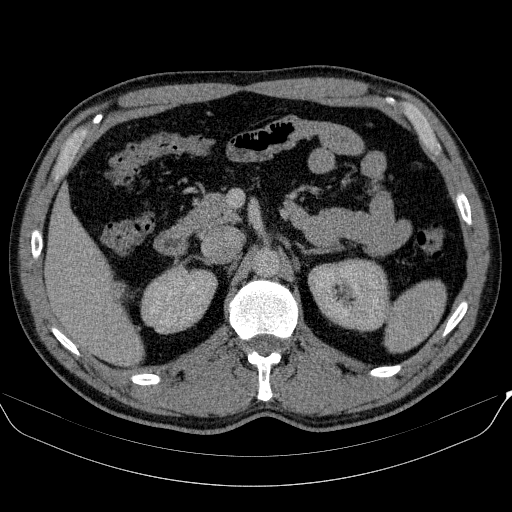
Picture 1: Contrast-enhanced CT, axial slice, soft-tissue window (W 360, L 60).
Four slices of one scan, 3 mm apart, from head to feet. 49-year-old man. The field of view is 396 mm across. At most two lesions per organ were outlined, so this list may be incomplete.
Measured lesion: The outer part of the tumor in the right kidney is seen (1.5 × 1.1 cm).
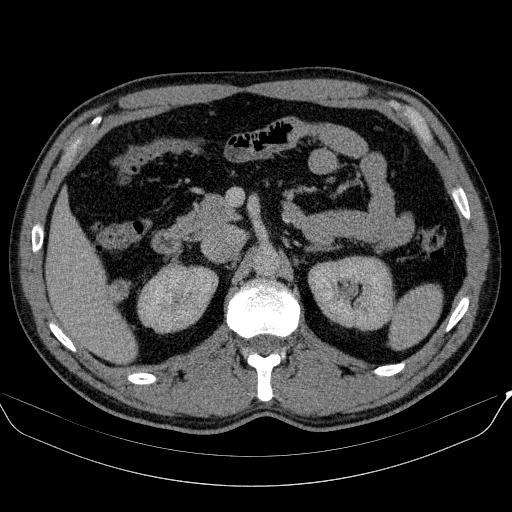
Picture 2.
The outer part of the tumor in the right kidney is seen (2.1 × 1.6 cm).
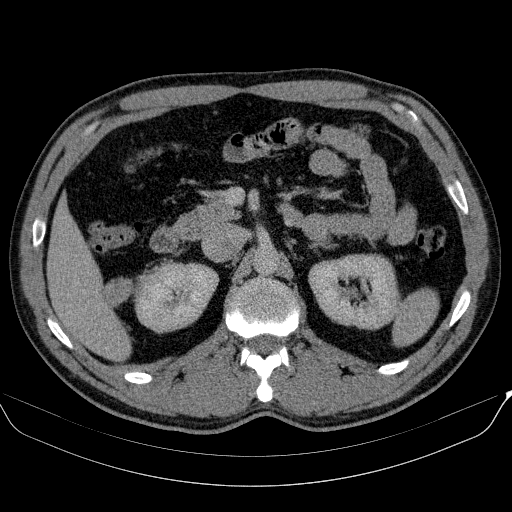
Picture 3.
The outer part of the tumor in the right kidney is seen (2.6 cm in long axis).
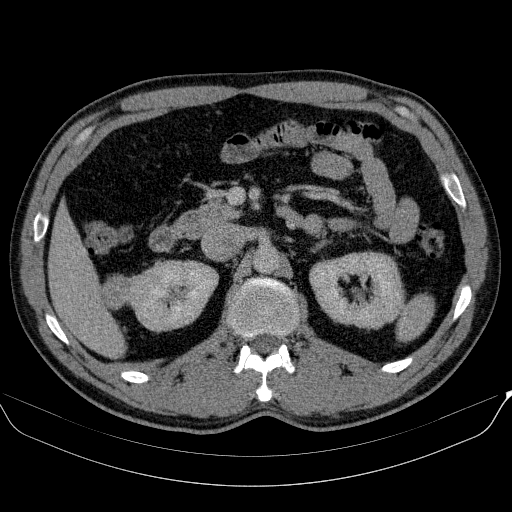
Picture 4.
Tumor in the right kidney: 2.9 × 2.6 cm, mean 60 HU.
Pathology of the tumor in the right kidney: clear cell renal cell carcinoma.